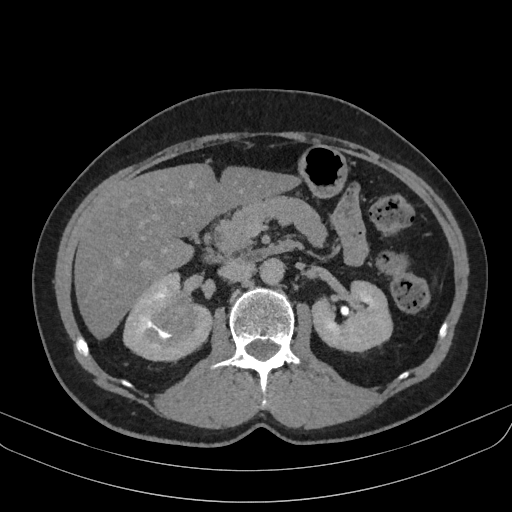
Picture 1: Axial slice of a delayed-phase CT, soft-tissue window (W 400, L 50).
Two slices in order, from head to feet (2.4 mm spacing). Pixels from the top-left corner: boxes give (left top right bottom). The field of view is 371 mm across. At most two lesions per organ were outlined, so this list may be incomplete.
[{"finding": "mass in the right kidney", "details": "36 mm in long axis", "box": "(151 291 195 339)"}]
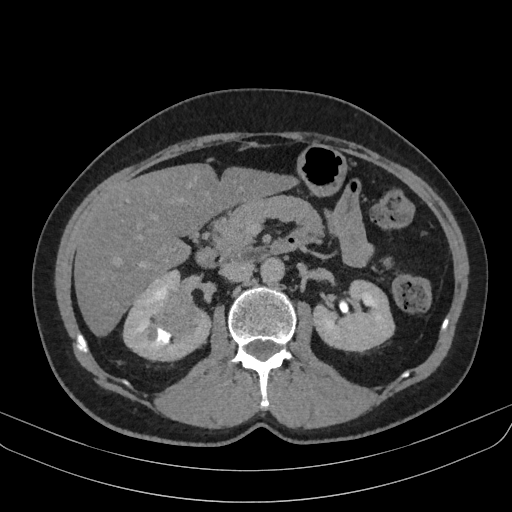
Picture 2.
[{"finding": "mass in the right kidney", "details": "38 × 31 mm", "box": "(154 286 197 337)"}]